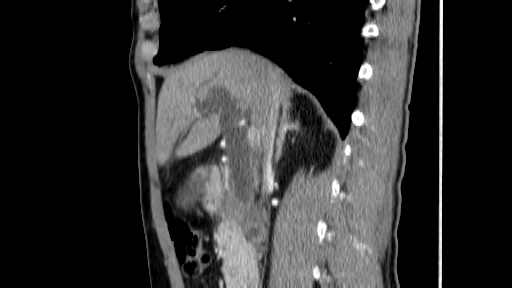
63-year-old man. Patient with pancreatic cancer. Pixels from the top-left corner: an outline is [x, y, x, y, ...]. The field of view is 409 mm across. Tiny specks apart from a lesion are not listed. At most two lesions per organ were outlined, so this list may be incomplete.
The picture shows a pancreatic mass, 28 mm in long axis, about 40 HU; outline [253, 203, 256, 203, 255, 206, 260, 211, 259, 214, 263, 216, 265, 219, 268, 221, 265, 226, 266, 229, 241, 229, 238, 224, 241, 218, 239, 216, 241, 212, 239, 208, 250, 208].
Contrast-enhanced CT (arterial phase), sagittal reformat, soft-tissue window (W 350, L 50).